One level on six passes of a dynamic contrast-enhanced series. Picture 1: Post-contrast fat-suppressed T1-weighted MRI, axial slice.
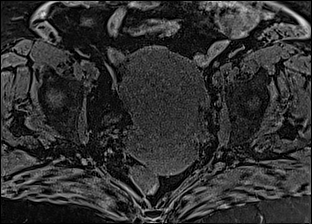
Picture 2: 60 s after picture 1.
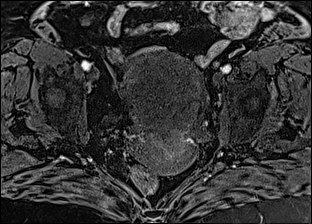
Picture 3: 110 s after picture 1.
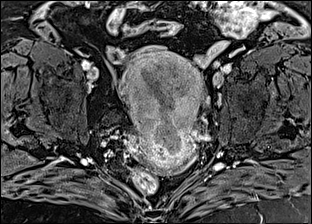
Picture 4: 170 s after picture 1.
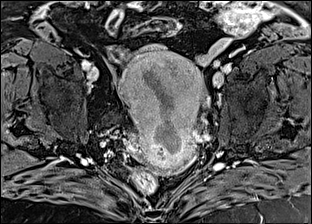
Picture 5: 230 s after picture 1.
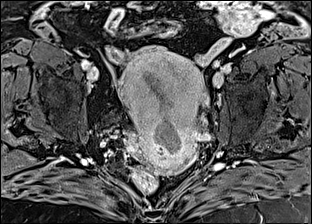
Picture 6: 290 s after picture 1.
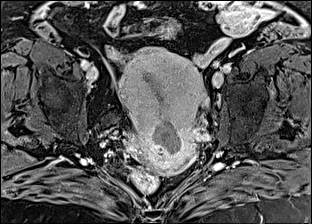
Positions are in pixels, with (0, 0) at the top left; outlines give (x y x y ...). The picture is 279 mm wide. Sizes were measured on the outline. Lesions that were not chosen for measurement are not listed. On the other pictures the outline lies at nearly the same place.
- Uterus with the tumor inside it: 112 mm in long axis; outline (167 52 182 57 198 69 203 78 206 98 196 113 194 127 198 153 185 170 177 174 164 174 147 168 131 157 127 149 127 140 133 128 120 98 120 81 130 61 144 54)